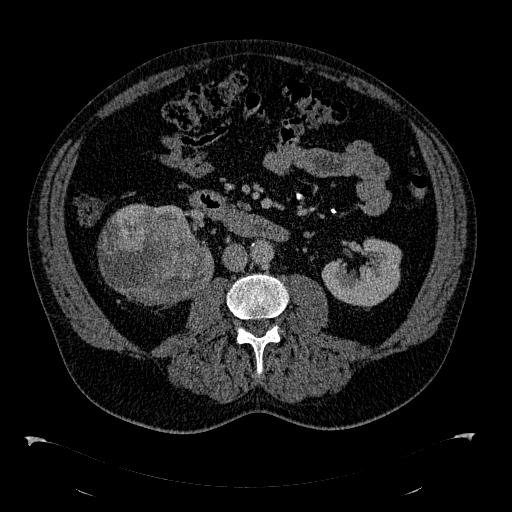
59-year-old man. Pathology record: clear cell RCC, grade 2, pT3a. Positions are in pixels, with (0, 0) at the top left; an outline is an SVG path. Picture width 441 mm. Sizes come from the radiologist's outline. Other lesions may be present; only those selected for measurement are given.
FINDINGS: The picture shows a tumor in the right kidney, 103 × 81 mm; outline M133 204H143L158 212L183 217L193 235L212 255L211 276L204 288L195 294L174 303L152 304L130 298L112 289L102 274L97 255V242L101 230L116 211Z.
Contrast-enhanced CT, axial slice, soft-tissue window.